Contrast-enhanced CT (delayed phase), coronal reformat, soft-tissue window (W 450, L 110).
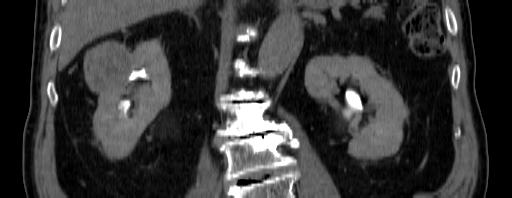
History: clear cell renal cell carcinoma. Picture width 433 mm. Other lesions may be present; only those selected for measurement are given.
A tumor in the right kidney is seen (5.0 cm in long axis, mean 55 HU).